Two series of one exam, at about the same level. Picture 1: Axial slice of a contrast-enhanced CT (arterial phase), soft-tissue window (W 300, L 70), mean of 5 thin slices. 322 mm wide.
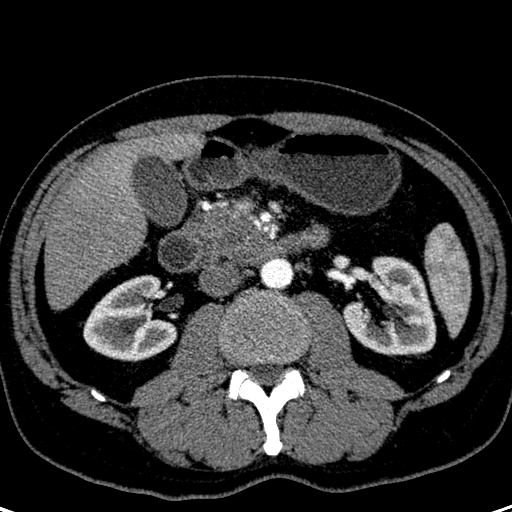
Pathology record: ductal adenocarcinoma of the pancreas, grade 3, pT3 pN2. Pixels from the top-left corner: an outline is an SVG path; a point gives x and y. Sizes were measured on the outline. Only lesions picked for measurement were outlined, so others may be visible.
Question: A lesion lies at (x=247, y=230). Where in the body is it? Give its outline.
Answer: Pancreatic head mass, 4.9 cm in long axis, mean 50 HU; outline M220 202L250 205L257 226L272 242L269 253L258 262L246 264L228 262L217 257L201 237L200 225L203 214Z.
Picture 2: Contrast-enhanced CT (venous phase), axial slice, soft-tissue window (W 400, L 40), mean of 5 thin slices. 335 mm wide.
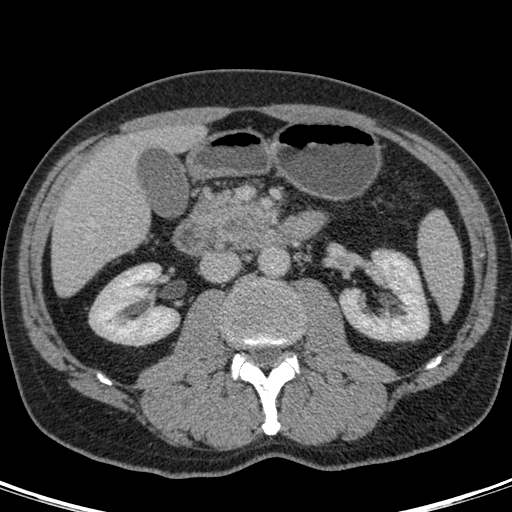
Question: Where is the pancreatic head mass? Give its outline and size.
Answer: Outline M217 194L231 195L237 200L257 204L275 217L280 226V237L273 244L255 248L216 243L193 225L190 212L200 200Z, 6.2 × 3.3 cm, averaging 60 HU.
The pancreatic head mass measures 50 HU on picture 1 (arterial phase) and 60 HU on picture 2 (venous phase).